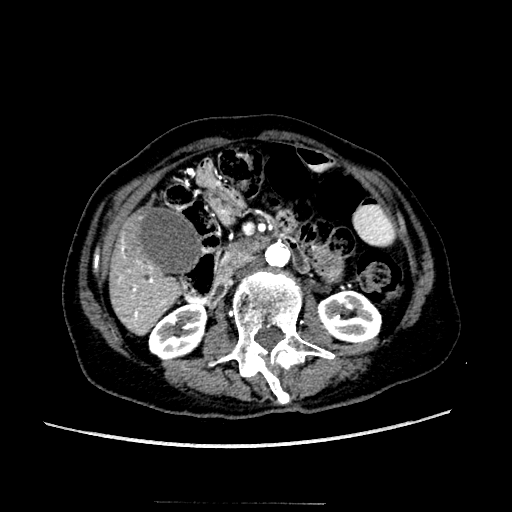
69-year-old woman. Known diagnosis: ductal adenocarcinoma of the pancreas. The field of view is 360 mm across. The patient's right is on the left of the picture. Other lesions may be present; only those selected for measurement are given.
Selected for measurement:
- Pancreatic mass: 16 × 12 mm, averaging 75 HU
Axial slice of a contrast-enhanced CT, soft-tissue window (W 300, L 70).